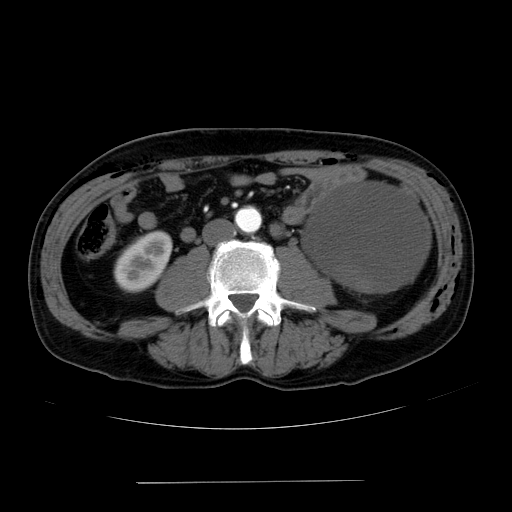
Picture 1: Axial slice of a contrast-enhanced CT, soft-tissue window (W 400, L 90).
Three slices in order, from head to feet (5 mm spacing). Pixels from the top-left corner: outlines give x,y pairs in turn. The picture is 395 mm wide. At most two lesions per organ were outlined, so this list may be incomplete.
- Lesion in the left kidney: 101 mm in long axis, averaging 25 HU; outline (367,181,389,184,401,189,422,210,430,230,429,248,421,268,405,285,388,292,359,291,330,278,307,256,300,238,307,219,324,197,344,185)
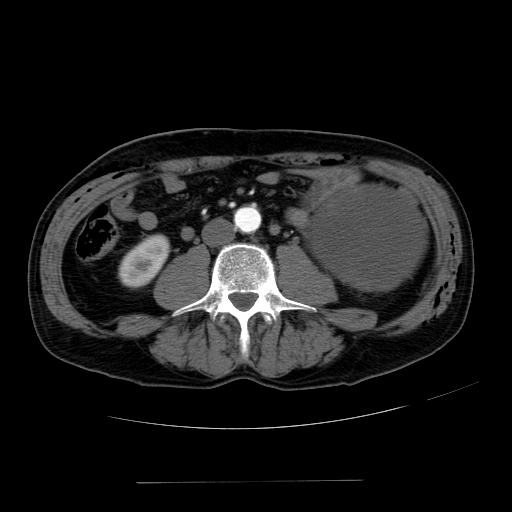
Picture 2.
- Lesion in the left kidney: 96 × 84 mm, averaging 25 HU; outline (378,184,389,187,415,203,425,220,428,241,423,257,409,278,389,290,363,290,337,278,314,259,305,244,305,232,315,212,324,201,345,187)
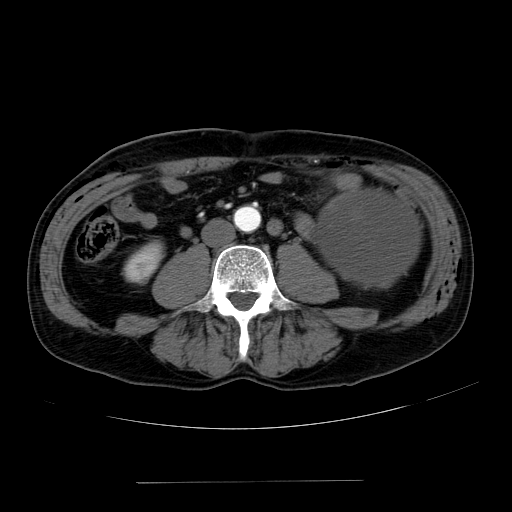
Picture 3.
- Lesion in the left kidney: 84 × 76 mm, averaging 25 HU; outline (363,189,386,191,405,201,418,218,421,230,419,252,410,268,392,284,374,288,341,278,323,257,316,238,316,220,323,205,341,193)